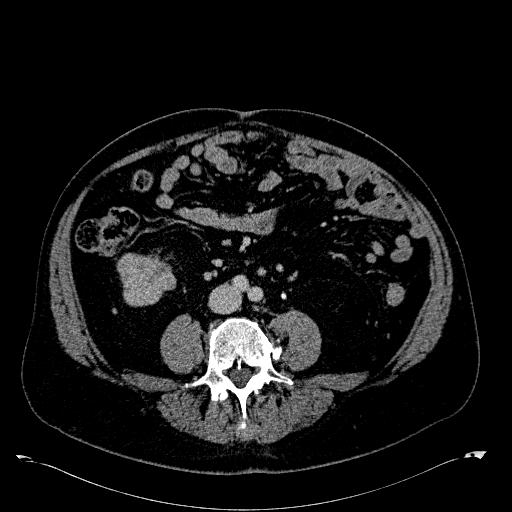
Delayed-phase CT, axial slice, soft-tissue window (W 300, L 70).
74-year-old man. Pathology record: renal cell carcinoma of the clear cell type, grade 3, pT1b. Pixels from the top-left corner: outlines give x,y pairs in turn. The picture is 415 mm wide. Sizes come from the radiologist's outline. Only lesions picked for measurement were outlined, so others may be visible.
Measured lesion: A right renal mass is seen (51 × 42 mm, averaging 80 HU); outline (129,253,156,259,170,265,175,277,175,286,162,292,155,302,131,305,123,296,122,279,117,263,122,255).